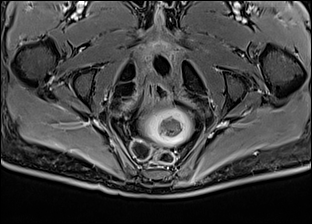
Post-contrast fat-suppressed T1-weighted MRI, oblique axial slice.
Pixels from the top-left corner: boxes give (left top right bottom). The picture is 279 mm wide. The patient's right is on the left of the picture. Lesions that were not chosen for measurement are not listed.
The picture shows the outer part of the uterus, 3.9 × 3.2 cm; box (147 110 189 145).